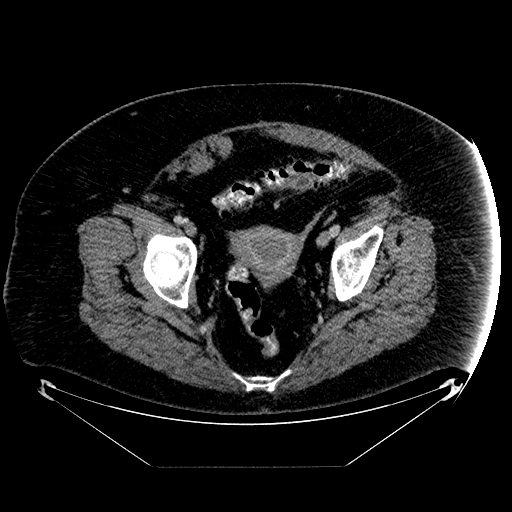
Axial slice of a contrast-enhanced CT, soft-tissue window (W 300, L 70).
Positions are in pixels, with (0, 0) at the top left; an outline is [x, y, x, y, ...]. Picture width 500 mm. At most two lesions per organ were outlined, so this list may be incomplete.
The picture shows an endometrial mass, 40 × 38 mm; outline [264, 232, 273, 232, 286, 238, 289, 247, 289, 251, 286, 257, 275, 269, 271, 270, 263, 269, 252, 257, 249, 250, 249, 244, 251, 238, 255, 235].
The endometrial mass proved to be endometrial carcinoma, endometrioid type.